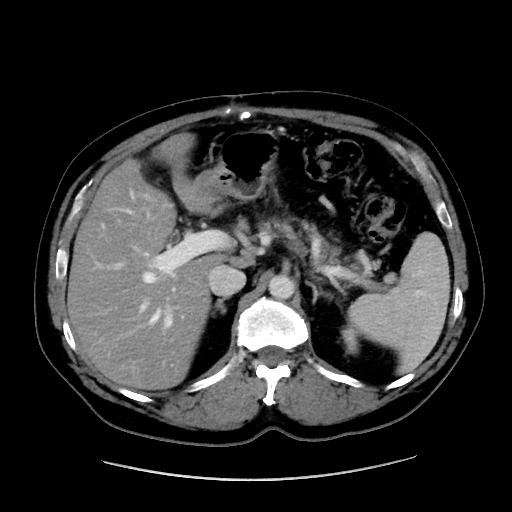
Picture 1: Contrast-enhanced CT (venous phase), axial slice, soft-tissue window (W 300, L 70).
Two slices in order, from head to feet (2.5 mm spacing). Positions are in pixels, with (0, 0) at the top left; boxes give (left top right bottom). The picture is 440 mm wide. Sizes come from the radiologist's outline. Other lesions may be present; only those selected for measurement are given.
Measured lesion: A peripancreatic lymph node is seen (2.2 × 1.0 cm, about 80 HU); box (228 256 253 268).
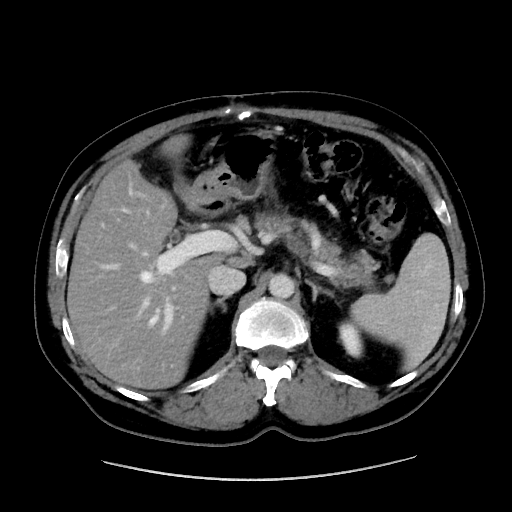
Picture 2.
The picture shows a peripancreatic lymph node, 2.3 × 1.0 cm, mean 80 HU; box (226 256 252 267).